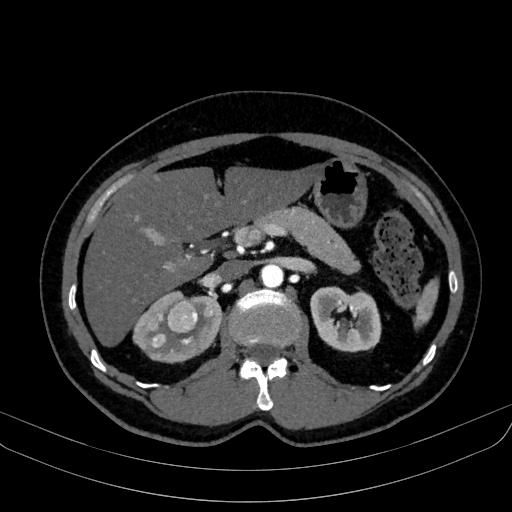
TECHNIQUE: Arterial-phase CT, axial slice, soft-tissue window (W 400, L 90).
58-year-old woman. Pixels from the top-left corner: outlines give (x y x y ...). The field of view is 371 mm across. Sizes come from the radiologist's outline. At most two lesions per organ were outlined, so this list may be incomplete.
FINDINGS: The picture shows a mass in the right kidney, 25 mm in long axis, averaging 150 HU; outline (184 300 192 303 196 311 196 323 189 331 174 332 168 326 168 313 172 306 178 302).